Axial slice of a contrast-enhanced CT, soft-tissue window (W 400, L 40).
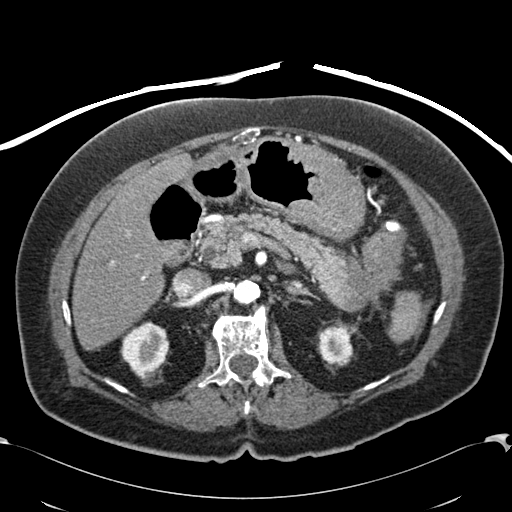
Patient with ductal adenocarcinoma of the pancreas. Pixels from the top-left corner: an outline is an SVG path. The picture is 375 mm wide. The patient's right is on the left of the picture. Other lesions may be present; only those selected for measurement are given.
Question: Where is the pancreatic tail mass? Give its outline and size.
Answer: Outline M348 256L354 257L370 279L369 299L363 307L355 310L348 309L344 304L347 290L345 260Z, 4.0 × 1.9 cm, mean 50 HU.